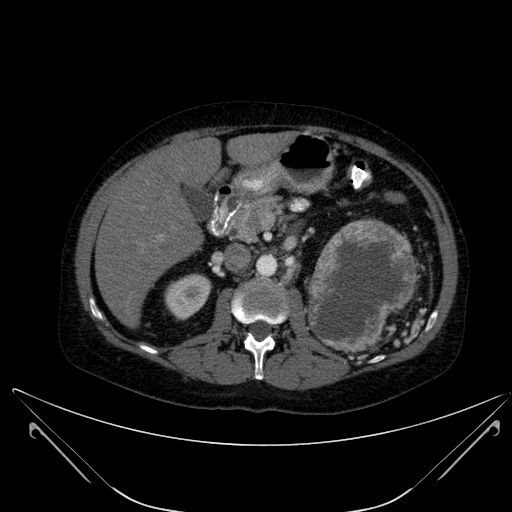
Picture 1: Contrast-enhanced CT, axial slice, soft-tissue window (W 450, L 110), mean of 3 thin slices. 426 mm wide.
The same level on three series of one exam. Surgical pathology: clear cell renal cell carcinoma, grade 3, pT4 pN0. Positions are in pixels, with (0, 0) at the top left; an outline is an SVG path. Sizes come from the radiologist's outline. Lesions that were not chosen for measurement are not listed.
- Mass in the left kidney: 11.3 × 8.3 cm, about 50 HU; outline M356 221L381 222L393 228L408 242L415 267L412 293L403 307L386 318L371 346L356 351L332 348L318 340L309 325L307 310L313 270L321 250L338 229Z
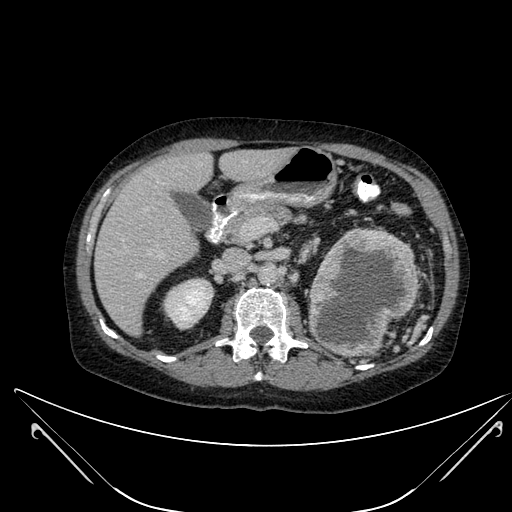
Picture 2: Contrast-enhanced CT (venous phase), axial slice, soft-tissue window (W 350, L 50). 425 mm wide.
- Mass in the left kidney: 10.9 × 8.2 cm, averaging 50 HU; outline M362 228L381 230L398 238L411 251L417 276L415 295L408 310L389 321L375 351L360 355H342L324 347L311 330L309 310L313 281L329 249L345 234Z
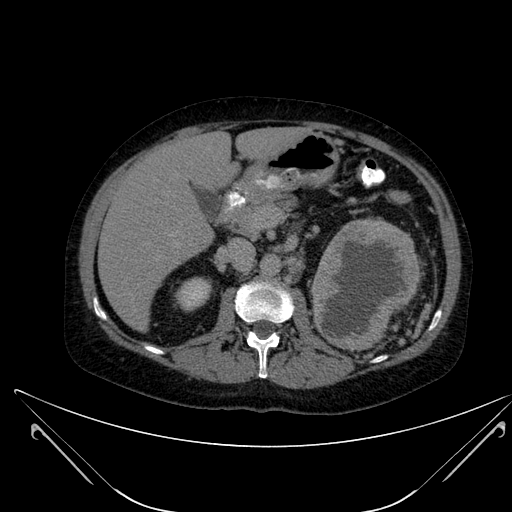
Picture 3: Axial slice of a delayed-phase CT, soft-tissue window (W 400, L 90), mean of 3 thin slices. 423 mm wide.
- Mass in the left kidney: 11.3 × 8.4 cm, mean 50 HU; outline M364 218L386 220L400 227L412 240L418 266L415 295L391 317L375 345L360 350L337 347L321 335L314 321L312 286L318 265L330 241L345 225Z
Mean attenuation of the mass in the left kidney: 50 HU on picture 1, 50 HU on picture 2 (venous phase) and 50 HU on picture 3 (delayed phase).